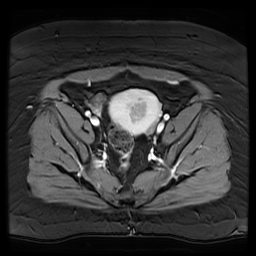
Picture 1: Post-contrast fat-suppressed T1-weighted MRI, axial slice.
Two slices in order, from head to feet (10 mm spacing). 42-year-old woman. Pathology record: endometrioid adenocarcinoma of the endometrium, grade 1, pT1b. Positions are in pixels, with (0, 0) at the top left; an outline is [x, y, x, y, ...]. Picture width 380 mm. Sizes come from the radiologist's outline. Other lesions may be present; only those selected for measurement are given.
- Endometrial mass: 40 × 25 mm; outline [145, 100, 146, 102, 145, 116, 136, 123, 132, 123, 129, 116, 129, 111, 132, 105, 136, 102]
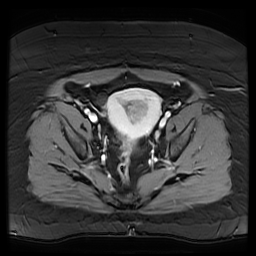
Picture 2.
- Endometrial mass: 53 × 39 mm; outline [116, 97, 125, 100, 142, 98, 147, 101, 148, 110, 138, 124, 133, 126, 128, 122, 126, 113]